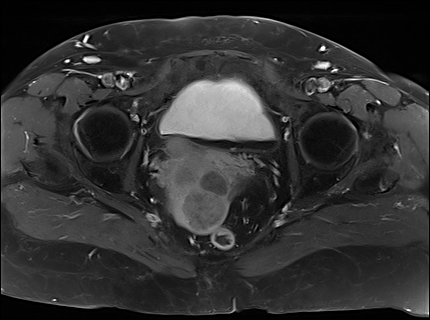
Axial slice of a post-contrast fat-suppressed T1-weighted MRI.
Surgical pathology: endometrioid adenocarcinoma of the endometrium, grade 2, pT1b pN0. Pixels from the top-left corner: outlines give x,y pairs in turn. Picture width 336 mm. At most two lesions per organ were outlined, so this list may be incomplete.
- Uterus with the tumor inside it: 81 × 75 mm; outline (172,137,181,138,197,148,216,150,247,160,253,164,254,173,250,184,231,201,221,225,206,234,195,234,179,225,165,209,165,193,158,185,157,177,164,160,166,143)